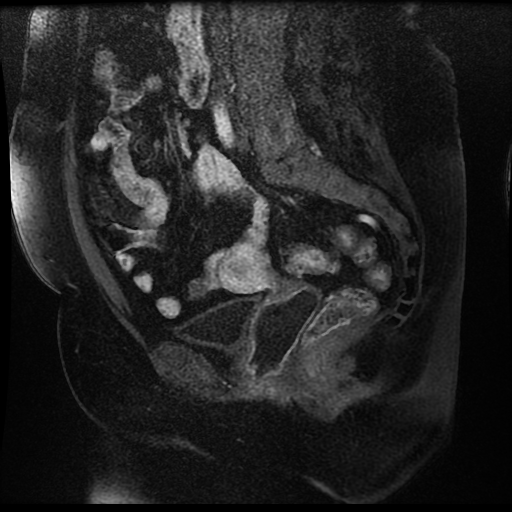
Sagittal slice of a post-contrast fat-suppressed T1-weighted MRI.
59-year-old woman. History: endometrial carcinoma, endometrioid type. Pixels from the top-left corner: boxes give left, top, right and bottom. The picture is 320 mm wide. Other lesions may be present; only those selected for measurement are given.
- Uterus (wall and tumor together): 3.7 × 3.3 cm; <box>217 242 275 293</box>